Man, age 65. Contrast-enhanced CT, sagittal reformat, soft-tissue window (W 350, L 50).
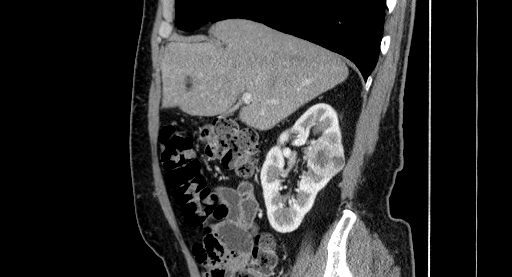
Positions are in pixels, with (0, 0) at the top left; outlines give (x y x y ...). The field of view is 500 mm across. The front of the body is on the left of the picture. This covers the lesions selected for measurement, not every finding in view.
[{"finding": "right renal mass", "details": "53 × 40 mm", "outline": "(337 126 343 150 343 165 332 177 321 177 313 172 307 162 305 147 320 137 323 131)"}]
The right renal mass proved to be clear cell RCC.